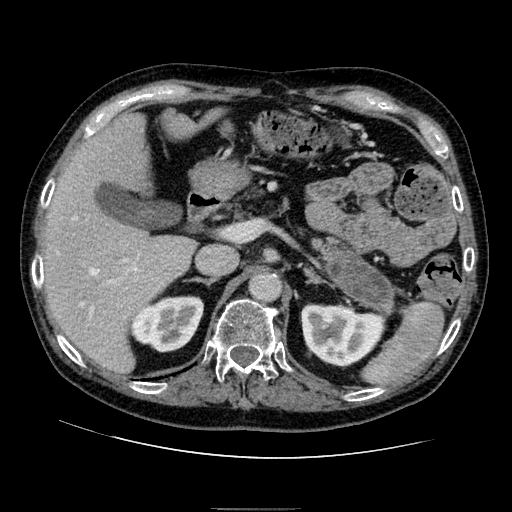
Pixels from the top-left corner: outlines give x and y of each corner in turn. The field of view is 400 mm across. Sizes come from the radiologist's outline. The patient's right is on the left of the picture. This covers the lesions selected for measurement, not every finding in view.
The picture shows a tumor in the pancreas, 7.3 × 3.0 cm; <outline>331 244 342 250 351 250 380 271 393 289 392 311 379 312 336 286 325 272 321 255 322 247</outline>.
Contrast-enhanced CT (venous phase), axial slice, soft-tissue window.